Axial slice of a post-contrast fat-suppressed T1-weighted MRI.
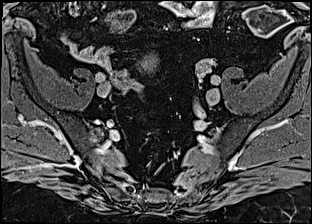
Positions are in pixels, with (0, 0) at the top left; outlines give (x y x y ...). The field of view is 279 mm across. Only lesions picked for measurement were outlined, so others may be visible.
FINDINGS: The picture shows the outer part of the uterus, 2.5 cm in long axis; outline (153 50 158 52 159 64 157 69 152 74 146 75 140 73 137 69 138 60 148 51).